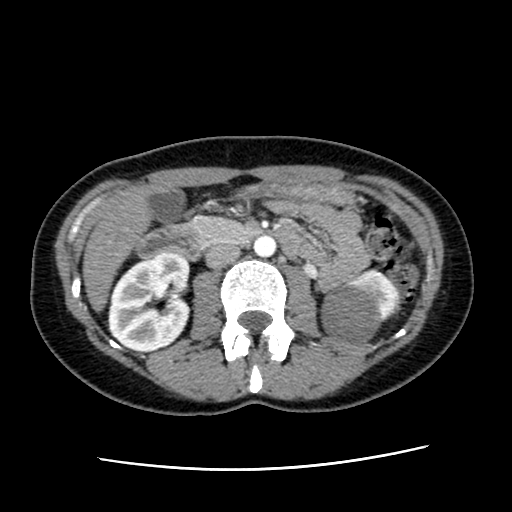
Axial slice of a contrast-enhanced CT, soft-tissue window (W 350, L 50).
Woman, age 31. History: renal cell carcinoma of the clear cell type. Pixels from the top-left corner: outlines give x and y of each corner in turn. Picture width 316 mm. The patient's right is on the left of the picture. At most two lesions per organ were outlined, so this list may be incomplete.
[{"finding": "left renal mass", "details": "39 mm in long axis, mean 40 HU", "outline": "<outline>352 285 373 296 378 306 379 321 371 338 361 342 349 342 330 336 325 331 321 308 327 293 332 288</outline>"}]